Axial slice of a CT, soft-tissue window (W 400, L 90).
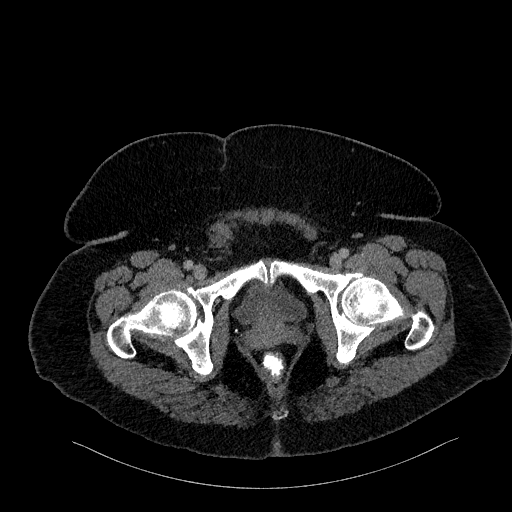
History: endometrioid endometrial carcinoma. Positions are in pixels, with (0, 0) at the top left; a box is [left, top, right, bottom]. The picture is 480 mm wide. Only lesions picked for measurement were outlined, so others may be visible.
- Edge of the uterus: 55 × 34 mm; box [245, 313, 303, 349]